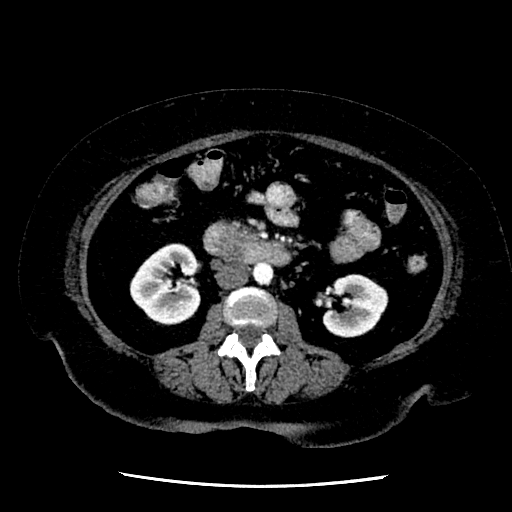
Picture 1: Axial slice of an arterial-phase CT, soft-tissue window.
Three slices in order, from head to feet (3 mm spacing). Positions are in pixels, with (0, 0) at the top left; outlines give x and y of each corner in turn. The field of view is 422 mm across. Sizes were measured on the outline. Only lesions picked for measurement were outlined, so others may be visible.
A tumor in the head of the pancreas is seen (29 mm in long axis); <outline>233 228 242 232 247 242 245 252 233 258 222 257 214 246 214 236 219 230</outline>.
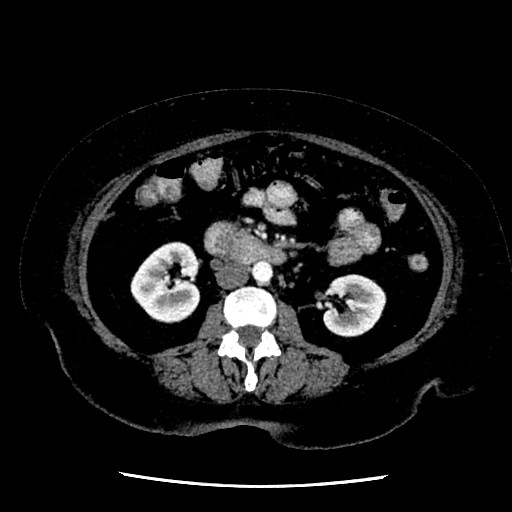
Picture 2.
A tumor in the head of the pancreas is seen (24 mm in long axis); <outline>230 230 237 232 242 236 243 246 238 254 225 255 217 251 215 238 220 232</outline>.
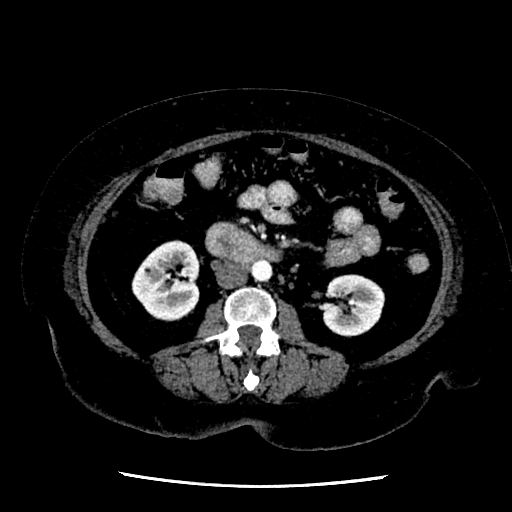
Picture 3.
Outer part of the tumor in the head of the pancreas: 20 × 18 mm; <outline>225 232 236 233 240 239 240 249 231 253 225 252 218 244 219 235</outline>.
Pathology of the tumor in the head of the pancreas: ductal adenocarcinoma of the pancreas.